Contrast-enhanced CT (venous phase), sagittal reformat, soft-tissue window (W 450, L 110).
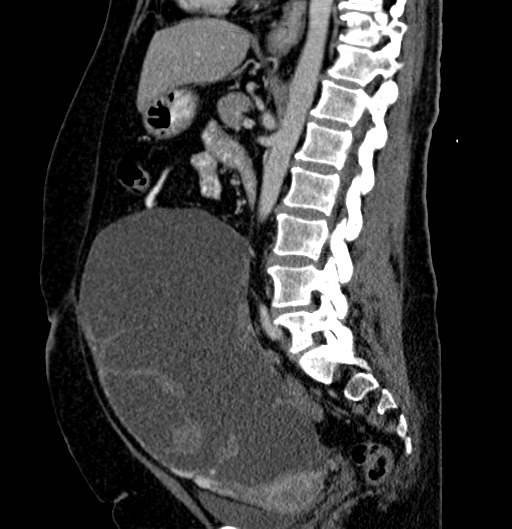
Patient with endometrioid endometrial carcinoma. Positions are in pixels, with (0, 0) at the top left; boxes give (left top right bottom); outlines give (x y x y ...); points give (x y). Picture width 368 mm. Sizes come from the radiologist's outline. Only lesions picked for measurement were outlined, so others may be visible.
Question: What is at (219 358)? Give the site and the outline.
Answer: Uterus with the tumor inside it (part 1 of 5), 253 mm in long axis; outline (153 207 205 210 231 227 245 242 247 250 249 323 254 331 252 334 263 358 276 372 292 400 322 419 314 423 319 442 332 450 336 464 340 466 336 471 323 473 324 486 322 492 317 496 322 503 315 505 299 514 269 513 263 508 231 499 211 489 200 488 190 476 170 472 167 466 153 457 126 428 110 403 97 371 94 355 84 333 80 307 84 271 94 240 98 236 96 234 104 229 104 227 139 210).
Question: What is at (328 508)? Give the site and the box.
Answer: Uterus with the tumor inside it (part 2 of 5), 6 mm in long axis; box (324 507 332 509).
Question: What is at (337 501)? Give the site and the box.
Answer: Uterus with the tumor inside it (part 3 of 5), 9 × 2 mm; box (328 500 340 503).
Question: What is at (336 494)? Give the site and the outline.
Answer: Uterus with the tumor inside it (part 4 of 5), 13 × 5 mm; outline (336 490 344 490 347 492 338 493 342 496 330 497 330 494 334 493).
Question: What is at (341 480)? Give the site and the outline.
Answer: Uterus with the tumor inside it (part 5 of 5), 14 × 3 mm; outline (338 479 353 479 349 483 340 483 334 480).